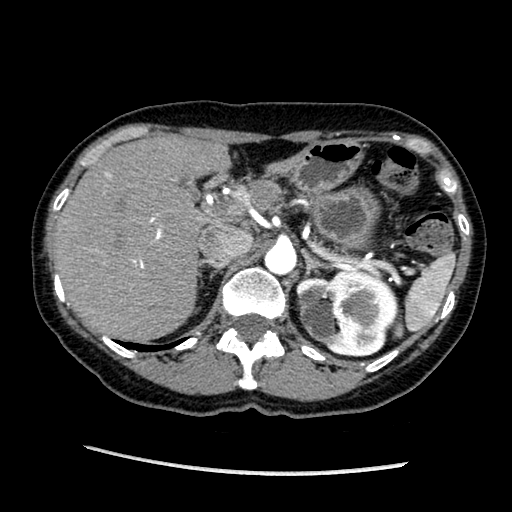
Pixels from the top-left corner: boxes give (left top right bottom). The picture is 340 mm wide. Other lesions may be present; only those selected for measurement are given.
Selected for measurement: Mass in the body of the pancreas: 23 mm in long axis, mean 70 HU; box (248 180 280 210).
Tissue diagnosis of the mass in the body of the pancreas: ductal adenocarcinoma of the pancreas.
Axial slice of a contrast-enhanced CT (arterial phase), soft-tissue window (W 350, L 50).